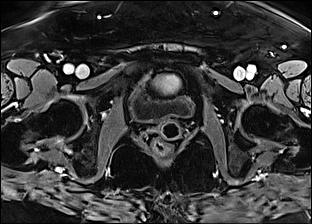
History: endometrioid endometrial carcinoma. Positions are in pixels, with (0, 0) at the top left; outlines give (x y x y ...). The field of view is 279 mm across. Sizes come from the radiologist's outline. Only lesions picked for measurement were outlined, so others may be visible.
FINDINGS: The picture shows the edge of the uterus, 27 × 20 mm; outline (174 73 179 75 181 79 181 86 173 94 163 94 154 89 152 85 152 80 158 74).
Fat-suppressed T1-weighted MRI, axial slice.